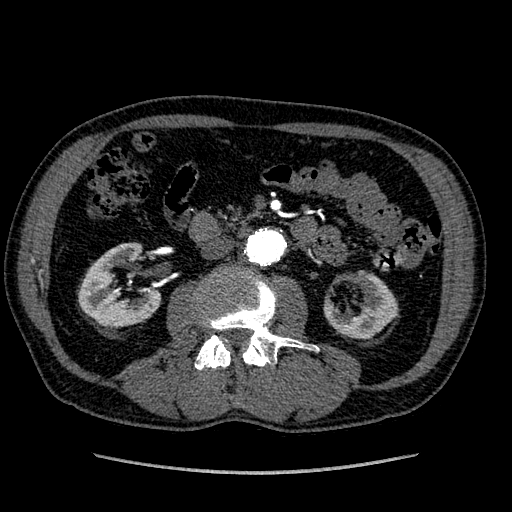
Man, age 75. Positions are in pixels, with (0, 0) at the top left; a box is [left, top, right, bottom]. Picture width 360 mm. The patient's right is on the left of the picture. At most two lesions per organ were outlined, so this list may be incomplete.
The picture shows a right renal lesion, 10 mm in long axis; box [103, 326, 116, 338].
Axial slice of a CT, soft-tissue window.